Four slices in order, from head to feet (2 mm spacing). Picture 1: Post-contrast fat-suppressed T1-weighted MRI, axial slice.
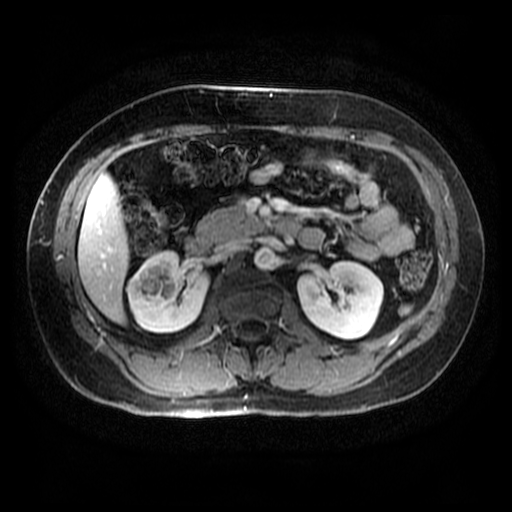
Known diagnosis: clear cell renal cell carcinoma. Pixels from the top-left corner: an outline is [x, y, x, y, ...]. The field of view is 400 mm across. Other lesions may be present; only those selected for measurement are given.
[{"finding": "tumor in the right kidney", "details": "3.9 cm in long axis", "outline": "[161, 261, 168, 264, 171, 268, 176, 284, 176, 291, 171, 301, 154, 309, 135, 301, 131, 297, 130, 292, 133, 279, 148, 264]"}]
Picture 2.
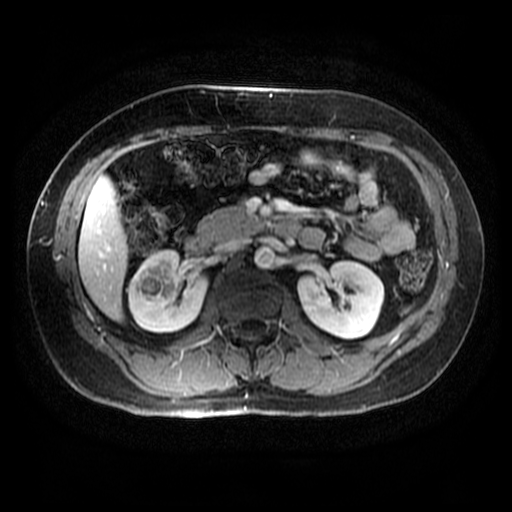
[{"finding": "tumor in the right kidney", "details": "3.7 × 3.2 cm", "outline": "[162, 263, 170, 267, 175, 281, 175, 292, 172, 299, 161, 306, 155, 307, 134, 298, 132, 287, 136, 277, 151, 264]"}]
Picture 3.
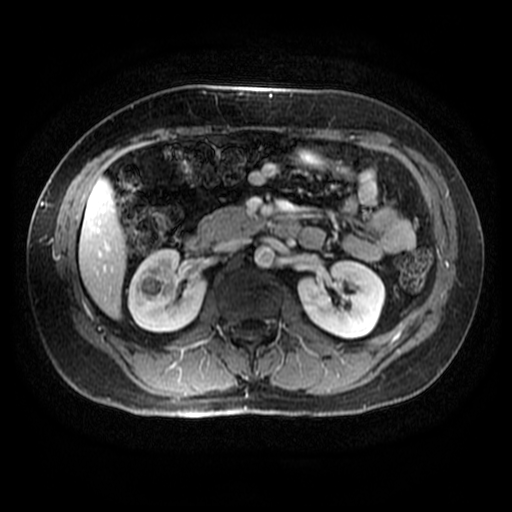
[{"finding": "tumor in the right kidney", "details": "3.4 cm in long axis", "outline": "[157, 264, 165, 265, 170, 268, 172, 273, 175, 284, 175, 289, 173, 297, 169, 301, 163, 303, 154, 303, 142, 301, 136, 296, 135, 292, 136, 282, 139, 276, 147, 267]"}]
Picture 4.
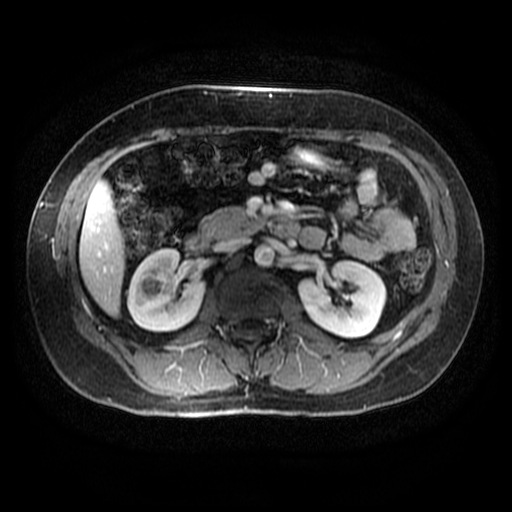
[{"finding": "tumor in the right kidney", "details": "3.2 cm in long axis", "outline": "[159, 265, 167, 267, 172, 273, 174, 280, 174, 293, 173, 297, 169, 299, 159, 298, 147, 301, 143, 300, 139, 294, 139, 280, 142, 273, 146, 269, 152, 266]"}]